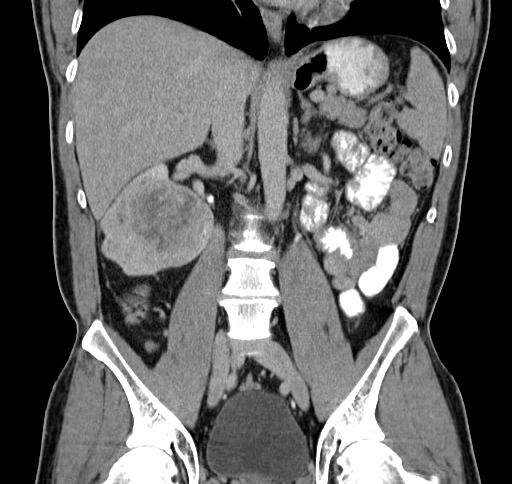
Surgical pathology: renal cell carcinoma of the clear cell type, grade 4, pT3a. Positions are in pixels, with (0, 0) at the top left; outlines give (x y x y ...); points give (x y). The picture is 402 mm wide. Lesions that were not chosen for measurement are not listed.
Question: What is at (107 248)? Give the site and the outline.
Answer: Outlined region in the right kidney; outline (117 232 127 233 138 241 137 246 128 259 112 260 108 259 104 255 101 246 104 239 109 234).
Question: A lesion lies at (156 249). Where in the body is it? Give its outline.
Answer: Tumor in the right kidney, 85 × 66 mm; outline (149 180 167 180 186 187 200 197 210 210 212 219 201 226 202 234 197 255 174 265 151 263 132 256 138 247 139 240 131 233 113 227 105 213 119 198 126 186).
Coronal reformat of a delayed-phase CT, soft-tissue window.